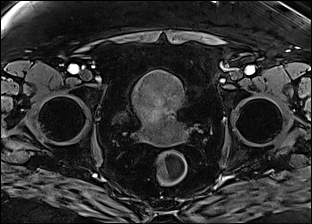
Picture 1: Axial slice of a fat-suppressed T1-weighted MRI.
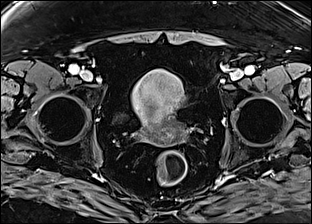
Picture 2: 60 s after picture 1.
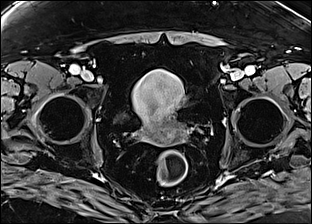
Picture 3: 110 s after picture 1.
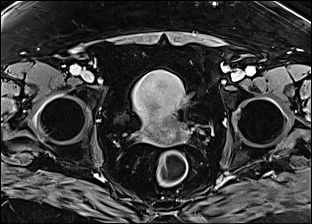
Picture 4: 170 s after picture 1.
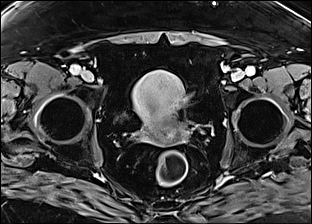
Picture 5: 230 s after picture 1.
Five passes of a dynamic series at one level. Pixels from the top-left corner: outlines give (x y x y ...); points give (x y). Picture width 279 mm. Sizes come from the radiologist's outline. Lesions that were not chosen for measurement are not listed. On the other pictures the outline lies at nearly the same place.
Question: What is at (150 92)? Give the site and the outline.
Answer: Uterus (wall and tumor together), 56 × 44 mm; outline (156 70 163 70 180 79 184 93 176 109 164 117 156 130 151 130 145 126 135 109 132 91 143 76).
Signal of the uterus (wall and tumor together), relative to picture 1: 1.7× on picture 2, 1.8× on picture 3, 1.8× on picture 4 and 1.8× on picture 5.
The tumor in the uterus proved to be endometrioid adenocarcinoma of the endometrium.